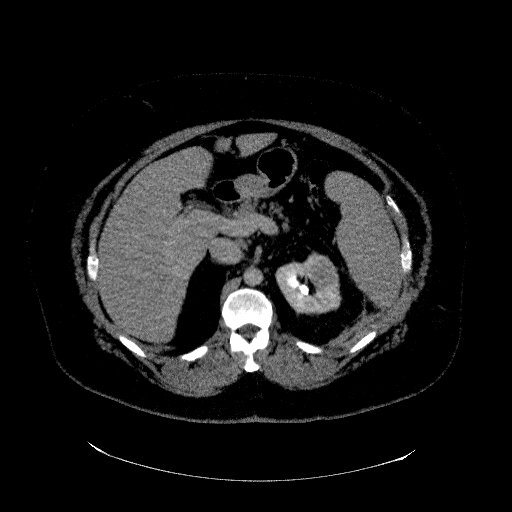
Picture 1: Axial slice of a contrast-enhanced CT, soft-tissue window (W 300, L 70).
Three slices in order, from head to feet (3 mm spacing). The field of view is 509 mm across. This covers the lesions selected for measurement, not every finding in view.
FINDINGS: Left renal mass: 29 mm in long axis, mean 60 HU.
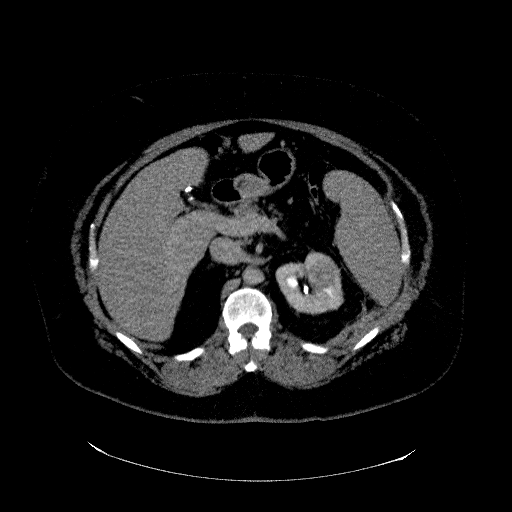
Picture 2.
FINDINGS: A left renal mass is seen (29 mm in long axis, averaging 65 HU).
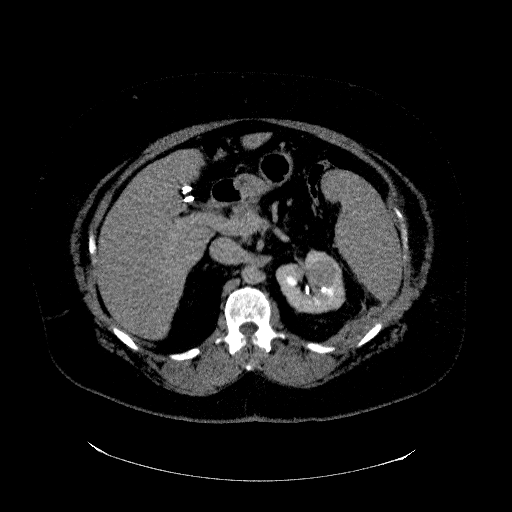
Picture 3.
FINDINGS: A left renal mass is seen (31 mm in long axis, mean 65 HU).
IMPRESSION: Pathology of the left renal mass: clear cell RCC.